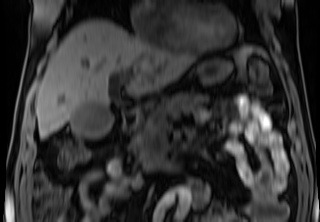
Fat-suppressed T1-weighted MRI, coronal reformat.
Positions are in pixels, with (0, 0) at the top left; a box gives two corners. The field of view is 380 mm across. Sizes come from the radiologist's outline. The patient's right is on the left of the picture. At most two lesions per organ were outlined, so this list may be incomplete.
- Mass in the head of the pancreas: 2.7 × 2.1 cm; box x1=146 y1=134 x2=163 y2=153
Pathology of the mass in the head of the pancreas: ductal adenocarcinoma of the pancreas.